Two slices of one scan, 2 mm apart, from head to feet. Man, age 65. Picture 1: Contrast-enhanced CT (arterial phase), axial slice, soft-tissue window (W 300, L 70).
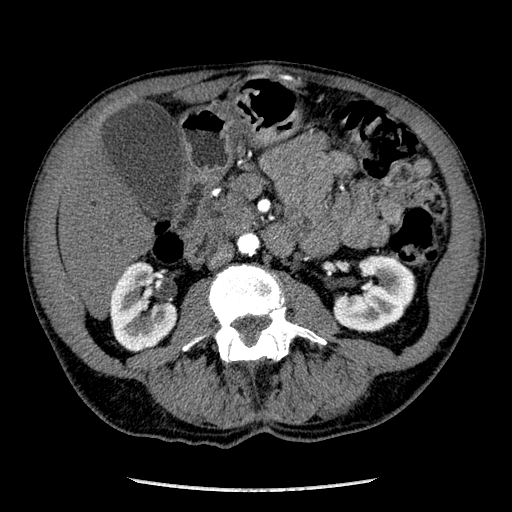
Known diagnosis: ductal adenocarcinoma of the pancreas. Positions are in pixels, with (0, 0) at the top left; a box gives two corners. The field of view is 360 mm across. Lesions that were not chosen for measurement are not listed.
FINDINGS: The picture shows a tumor in the head of the pancreas, 35 mm in long axis, mean 55 HU; box x1=211 y1=190 x2=258 y2=235.
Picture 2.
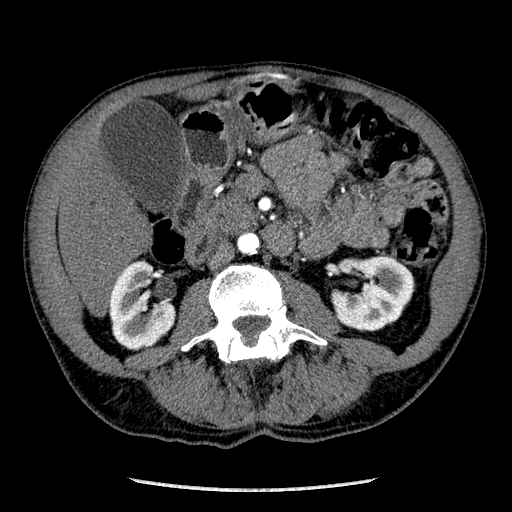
FINDINGS: The picture shows a tumor in the head of the pancreas, 38 mm in long axis, averaging 55 HU; box x1=209 y1=192 x2=260 y2=233.